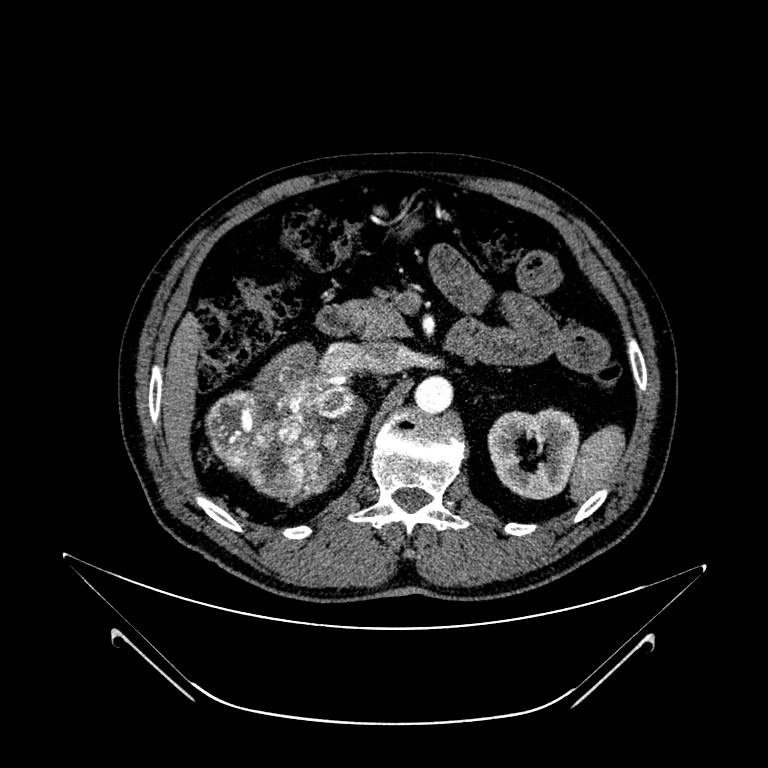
Picture 1: Axial slice of a contrast-enhanced CT (arterial phase), soft-tissue window (W 300, L 70).
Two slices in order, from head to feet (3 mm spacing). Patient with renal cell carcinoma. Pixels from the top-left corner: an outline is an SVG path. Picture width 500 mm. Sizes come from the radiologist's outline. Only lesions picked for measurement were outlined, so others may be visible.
FINDINGS: Outlined region in the right kidney: 117 × 86 mm, mean 80 HU; outline M305 341L311 343L321 356L332 344H355L364 353V362L350 375L348 382L364 403L366 411L345 462L328 488L303 500L287 503L265 496L225 465L213 448L206 429L208 413L219 398L250 386L271 358L297 343Z.
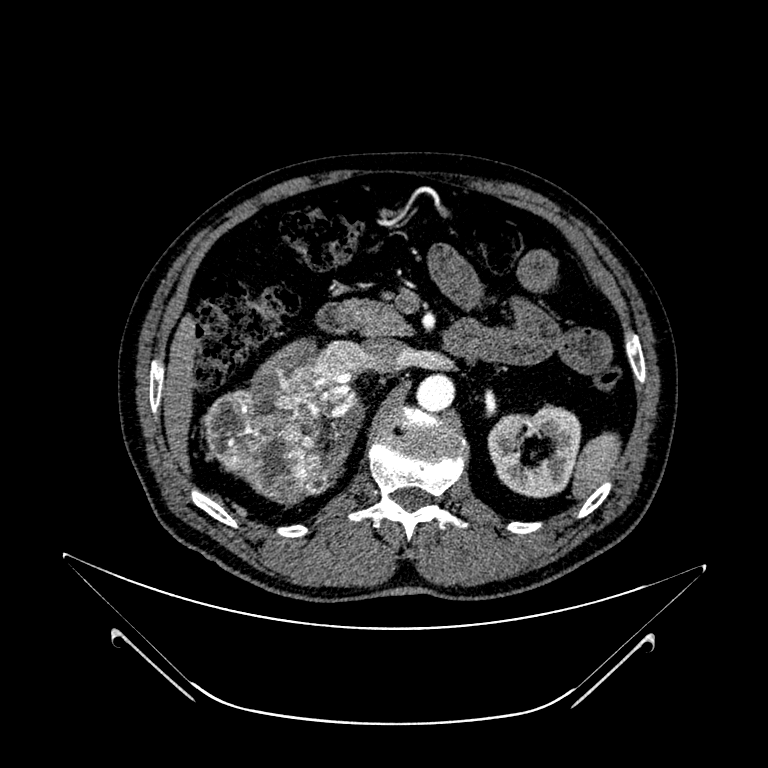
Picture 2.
FINDINGS: The outlined region in the right kidney is seen (118 × 90 mm, mean 75 HU); outline M309 337L323 350L333 342H352L364 352L367 364L351 384L364 405L365 413L347 459L332 486L300 501L286 504L263 496L223 467L211 450L206 436L209 409L217 397L248 384L262 362L289 343Z.